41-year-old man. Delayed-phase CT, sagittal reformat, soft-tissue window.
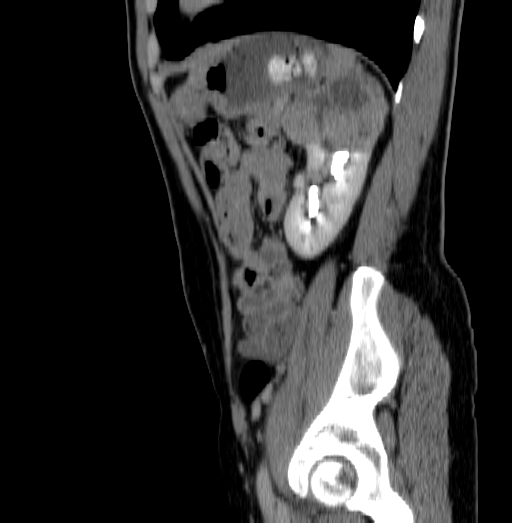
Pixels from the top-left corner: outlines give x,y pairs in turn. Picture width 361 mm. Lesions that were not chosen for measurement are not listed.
FINDINGS: Left renal mass: 76 × 61 mm; outline (351,68,362,69,381,86,388,112,372,151,357,152,352,156,345,152,323,152,307,144,295,144,287,138,282,126,283,112,300,90,313,89,329,77).